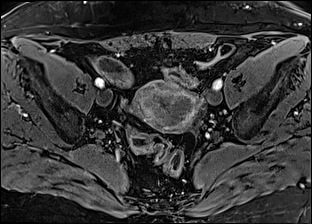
Picture 1: Post-contrast fat-suppressed T1-weighted MRI, axial slice.
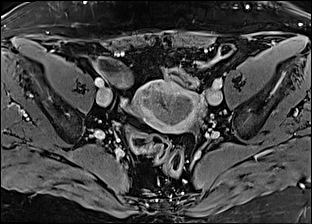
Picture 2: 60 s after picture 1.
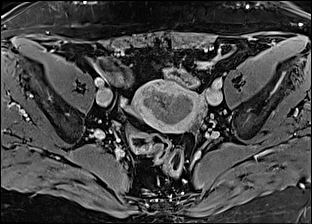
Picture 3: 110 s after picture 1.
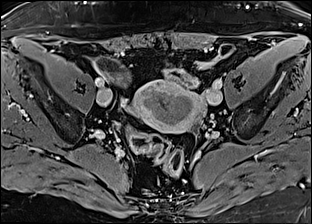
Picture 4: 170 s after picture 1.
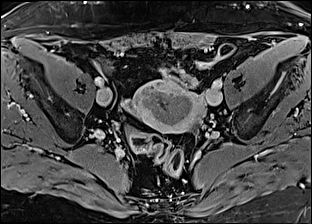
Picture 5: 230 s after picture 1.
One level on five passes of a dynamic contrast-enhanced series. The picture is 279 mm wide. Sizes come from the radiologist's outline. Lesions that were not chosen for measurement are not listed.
FINDINGS: The tumor-bearing uterus is seen (6.8 cm in long axis).
Compared with picture 1, the tumor-bearing uterus has a signal of 1.3× on picture 2, 1.3× on picture 3, 1.3× on picture 4 and 1.3× on picture 5.
IMPRESSION: Tissue diagnosis of the tumor in the uterus: endometrioid adenocarcinoma of the endometrium.